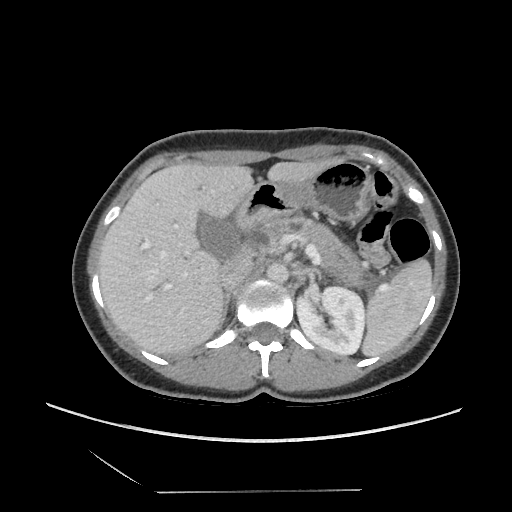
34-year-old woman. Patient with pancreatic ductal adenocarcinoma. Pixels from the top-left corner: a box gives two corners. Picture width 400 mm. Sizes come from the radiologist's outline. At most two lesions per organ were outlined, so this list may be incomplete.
- Mass in the head of the pancreas: 19 × 14 mm, averaging 80 HU; box x1=266 y1=218 x2=289 y2=236
Venous-phase CT, axial slice, soft-tissue window (W 400, L 40).